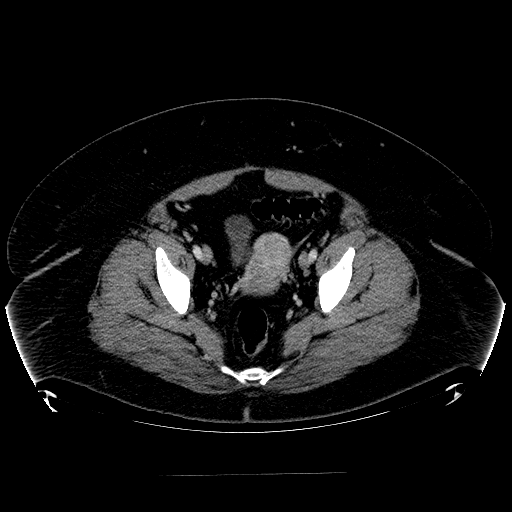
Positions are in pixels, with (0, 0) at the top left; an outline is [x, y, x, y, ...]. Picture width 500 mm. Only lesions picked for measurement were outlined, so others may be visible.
FINDINGS: The outlined region in the uterus is seen (5.7 cm in long axis); outline [267, 239, 275, 239, 280, 246, 275, 262, 276, 284, 270, 291, 251, 291, 245, 286, 247, 273, 252, 267, 267, 263, 262, 245].
IMPRESSION: The tumor in the uterus proved to be endometrial carcinoma, endometrioid type.
Contrast-enhanced CT, axial slice, soft-tissue window.